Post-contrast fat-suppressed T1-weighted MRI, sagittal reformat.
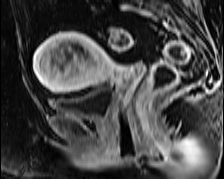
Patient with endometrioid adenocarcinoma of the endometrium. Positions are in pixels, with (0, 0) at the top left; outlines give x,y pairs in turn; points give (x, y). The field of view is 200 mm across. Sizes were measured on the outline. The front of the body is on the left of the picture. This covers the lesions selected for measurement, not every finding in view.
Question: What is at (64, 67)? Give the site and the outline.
Answer: Uterus with the tumor inside it, 87 × 56 mm; outline (62,31,77,31,102,47,113,62,129,68,119,69,125,75,108,77,71,93,54,93,38,79,33,68,33,57,37,47,50,36).